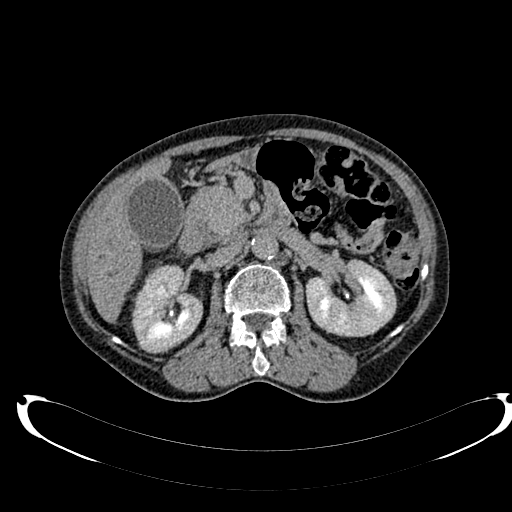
Axial slice of a contrast-enhanced CT, soft-tissue window (W 350, L 50).
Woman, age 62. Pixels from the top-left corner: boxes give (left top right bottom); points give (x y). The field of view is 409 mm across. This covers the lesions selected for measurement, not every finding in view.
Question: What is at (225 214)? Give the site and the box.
Answer: Pancreatic head mass, 31 × 22 mm; box (212 189 243 223).
Pathology of the pancreatic head mass: ductal adenocarcinoma of the pancreas.